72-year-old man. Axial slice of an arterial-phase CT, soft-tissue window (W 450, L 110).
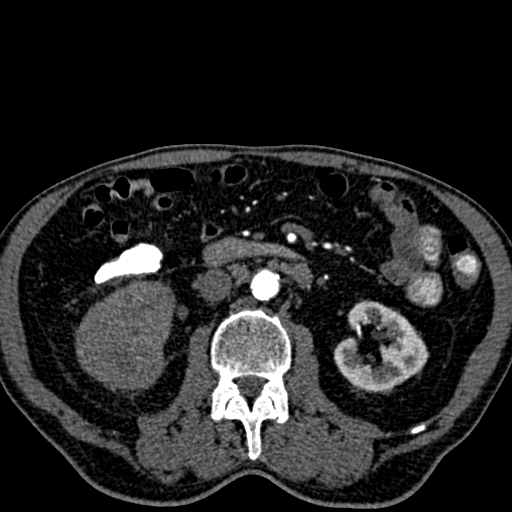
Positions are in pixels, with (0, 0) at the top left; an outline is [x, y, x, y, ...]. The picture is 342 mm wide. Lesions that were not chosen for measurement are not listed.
- Region outlined for the tumor in the right kidney: 8.0 × 6.4 cm; outline [149, 281, 165, 283, 173, 290, 175, 303, 163, 343, 163, 365, 160, 376, 151, 387, 136, 391, 121, 390, 99, 381, 87, 371, 78, 353, 78, 335, 87, 313, 98, 302, 129, 284]
Tissue diagnosis of the tumor in the right kidney: renal cell carcinoma of the clear cell type.